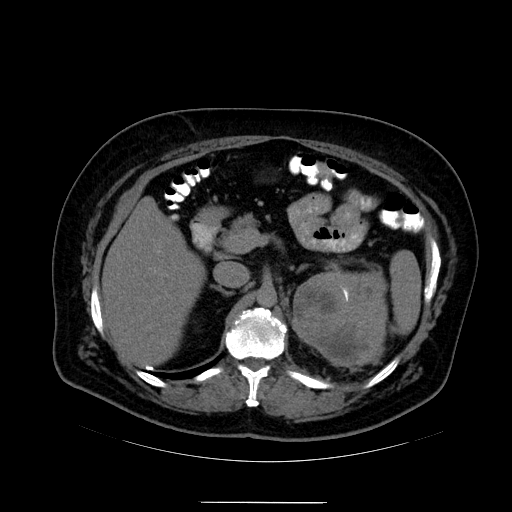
Axial slice of a contrast-enhanced CT (delayed phase), soft-tissue window (W 400, L 90).
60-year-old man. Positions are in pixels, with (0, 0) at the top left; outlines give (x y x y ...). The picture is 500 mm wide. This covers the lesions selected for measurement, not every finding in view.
[{"finding": "tumor in the left kidney", "details": "107 mm in long axis", "outline": "(334 271 372 272 384 277 387 324 383 355 378 362 361 365 337 365 295 334 291 324 293 301 303 281 312 276)"}]
Tissue diagnosis of the tumor in the left kidney: clear cell renal cell carcinoma.